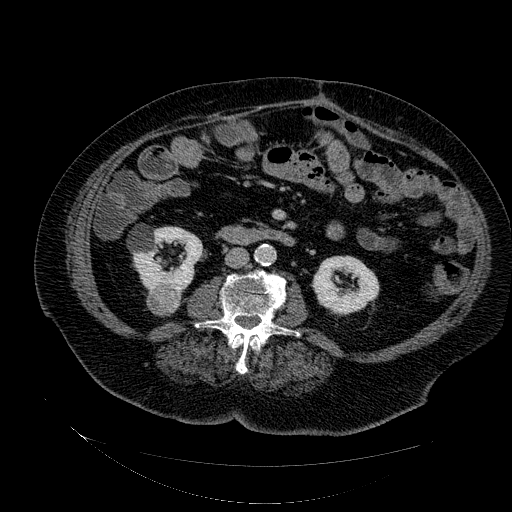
Picture 1: Contrast-enhanced CT, axial slice, soft-tissue window (W 400, L 90), mean of 5 thin slices.
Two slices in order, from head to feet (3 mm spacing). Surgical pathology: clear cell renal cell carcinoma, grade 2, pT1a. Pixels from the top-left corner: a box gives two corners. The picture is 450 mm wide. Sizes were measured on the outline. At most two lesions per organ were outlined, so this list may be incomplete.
A right renal mass is seen (3.1 × 2.8 cm, about 100 HU); box x1=147 y1=283 x2=180 y2=315.
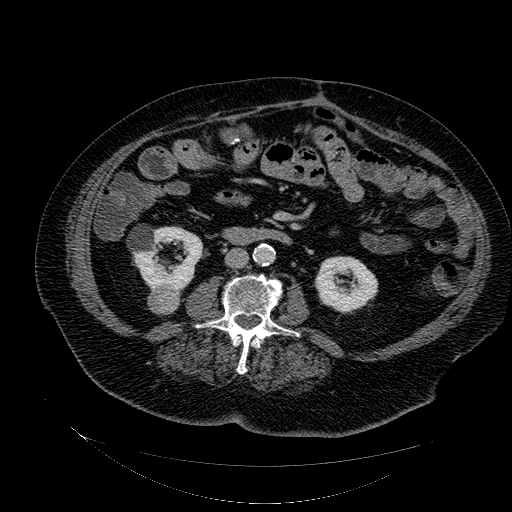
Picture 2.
The picture shows a right renal mass, 3.2 cm in long axis, averaging 100 HU; box x1=147 y1=282 x2=179 y2=314.